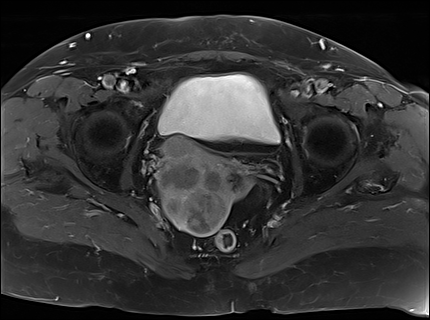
Post-contrast fat-suppressed T1-weighted MRI, axial slice.
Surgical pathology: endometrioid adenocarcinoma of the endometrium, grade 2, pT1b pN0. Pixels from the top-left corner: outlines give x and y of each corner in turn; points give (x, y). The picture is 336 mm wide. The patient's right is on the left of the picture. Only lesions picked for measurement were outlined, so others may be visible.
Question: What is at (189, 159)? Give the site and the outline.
Answer: Uterus with the tumor inside it, 84 mm in long axis; <outline>176 134 185 136 206 151 249 164 255 174 254 183 244 198 233 203 221 228 208 236 198 237 175 227 161 209 153 176 160 158 159 146</outline>.